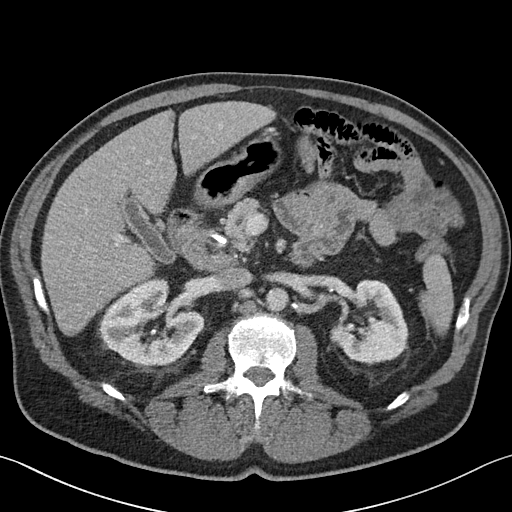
Picture 1: CT, axial slice, soft-tissue window (W 400, L 40).
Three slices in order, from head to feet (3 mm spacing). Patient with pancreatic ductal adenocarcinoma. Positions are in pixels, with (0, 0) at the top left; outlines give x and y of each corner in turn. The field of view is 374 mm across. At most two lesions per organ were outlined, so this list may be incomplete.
FINDINGS: The picture shows a peripancreatic lymph node, 14 mm in short axis, about 70 HU; <outline>204 253 230 254 238 259 238 262 237 265 231 268 213 271 201 267 195 256</outline>.
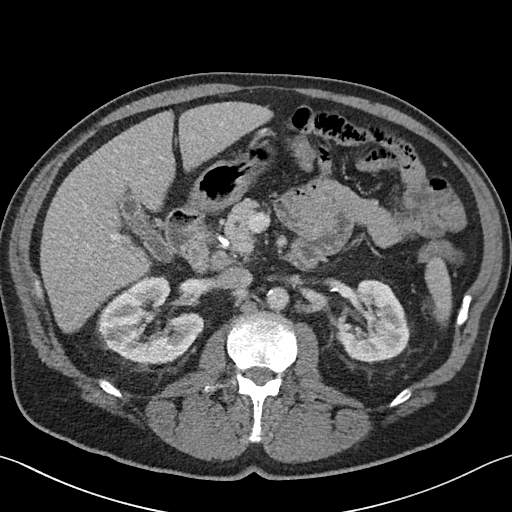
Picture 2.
FINDINGS: A peripancreatic lymph node is seen (24 × 14 mm, averaging 60 HU); <outline>217 252 229 254 234 261 233 266 222 270 215 270 205 266 202 256 208 253</outline>.
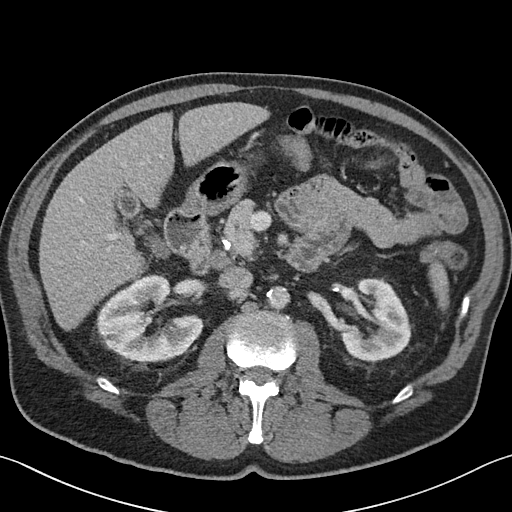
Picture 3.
FINDINGS: The picture shows a peripancreatic lymph node, 18 × 13 mm, about 55 HU; <outline>218 252 228 254 229 260 229 267 224 269 219 269 211 266 209 258 209 254</outline>.